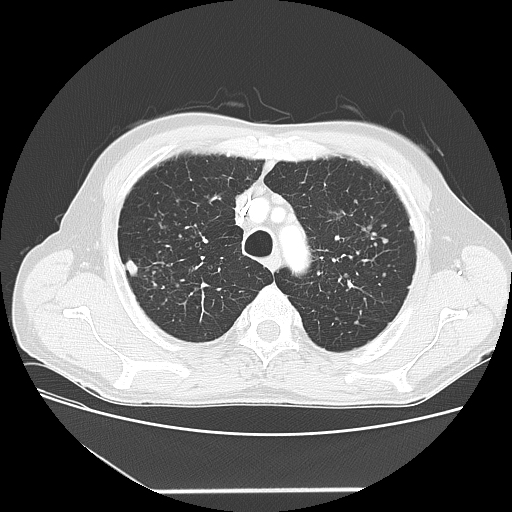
Picture 1: Axial slice of a CT through the chest, lung window.
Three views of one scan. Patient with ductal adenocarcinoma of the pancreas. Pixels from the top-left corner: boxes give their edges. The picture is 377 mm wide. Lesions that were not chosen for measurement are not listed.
- Metastasis in the right lung: 1.2 × 0.7 cm; box (left=126, top=260, right=137, bottom=275)
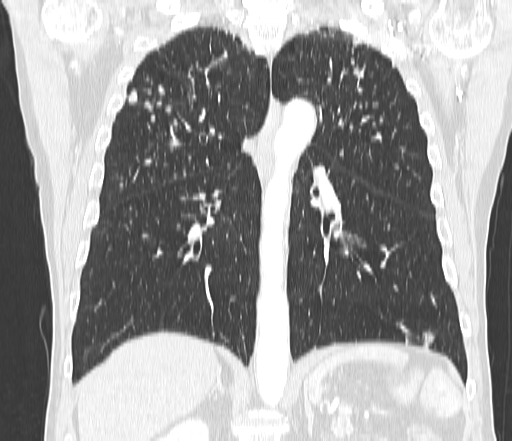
Picture 2: CT, coronal reformat, lung window.
- Metastasis in the right lung: 1.2 × 0.7 cm; box (left=128, top=89, right=137, bottom=104)
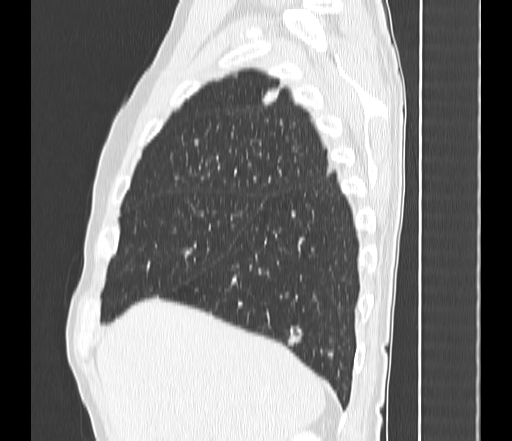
Picture 3: CT, sagittal reformat, lung window.
- Metastasis in the right lung: 1.5 cm in long axis; box (left=262, top=88, right=278, bottom=104)
Over the whole scan the metastasis in the right lung measures 1.3 × 0.7 cm across and 1.5 cm from top to bottom, about 0.6 mL.